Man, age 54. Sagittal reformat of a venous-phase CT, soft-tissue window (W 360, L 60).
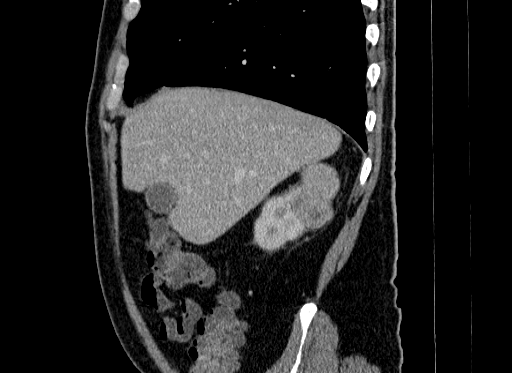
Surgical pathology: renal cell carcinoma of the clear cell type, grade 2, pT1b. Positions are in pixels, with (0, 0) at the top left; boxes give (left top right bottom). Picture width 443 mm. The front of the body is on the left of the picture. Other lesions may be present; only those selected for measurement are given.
- Right renal mass: 5.8 cm in long axis, mean 70 HU; box (289 163 340 228)